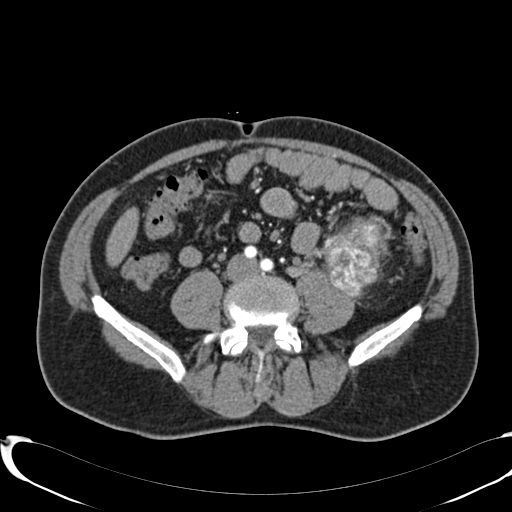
Axial slice of an arterial-phase CT, soft-tissue window (W 400, L 40), mean of 3 thin slices.
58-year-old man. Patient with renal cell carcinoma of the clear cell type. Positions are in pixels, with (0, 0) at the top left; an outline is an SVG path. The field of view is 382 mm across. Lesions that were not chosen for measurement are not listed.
[{"finding": "outlined region in the left kidney", "details": "62 mm in long axis, about 80 HU", "outline": "M364 217H377L390 225L393 237L383 267L373 286L364 293L355 295L343 292L331 282L321 257L322 245L329 235L346 224Z"}]